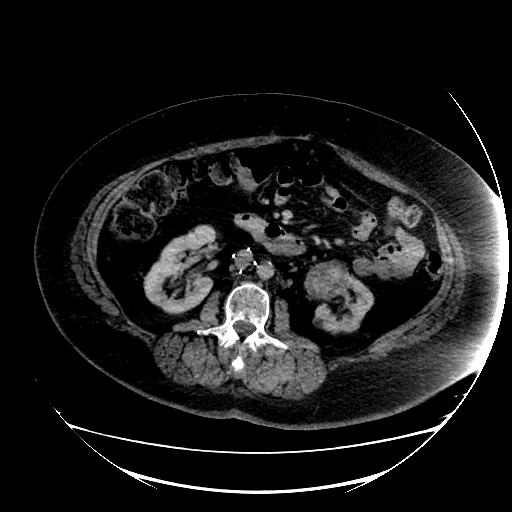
Picture 1: Axial slice of a contrast-enhanced CT, soft-tissue window (W 300, L 70).
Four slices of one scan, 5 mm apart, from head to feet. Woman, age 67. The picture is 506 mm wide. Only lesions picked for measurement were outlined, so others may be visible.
FINDINGS: The picture shows a left renal mass, 4.8 × 3.9 cm, mean 45 HU.
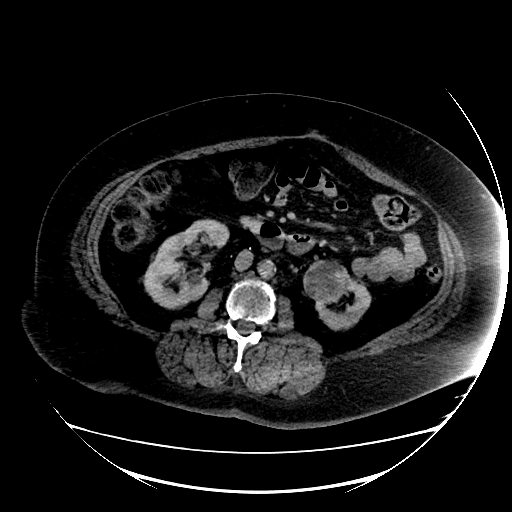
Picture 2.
FINDINGS: Left renal mass: 4.7 × 4.3 cm, averaging 40 HU.
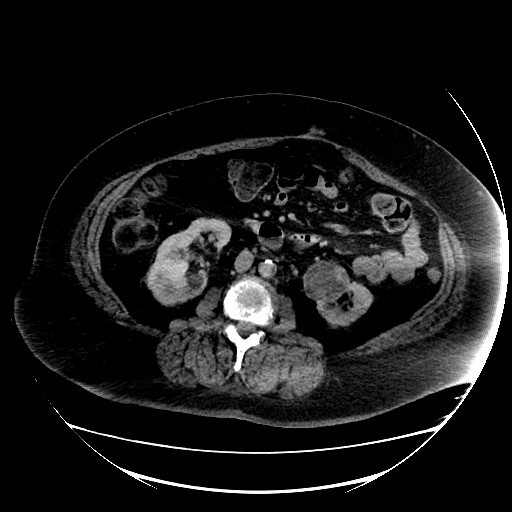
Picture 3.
FINDINGS: Left renal mass: 4.7 cm in long axis, averaging 25 HU.
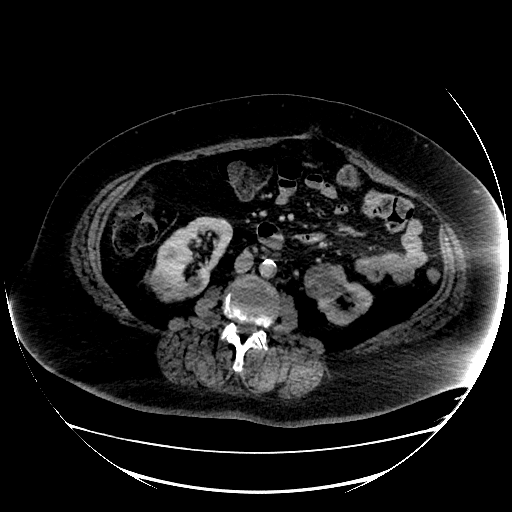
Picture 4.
FINDINGS:
1. The picture shows the edge of the mass in the right kidney, 2.2 × 1.5 cm.
2. A left renal mass is seen (4.4 × 3.8 cm, averaging 25 HU).
IMPRESSION: Tissue diagnosis of the left renal mass: clear cell RCC.